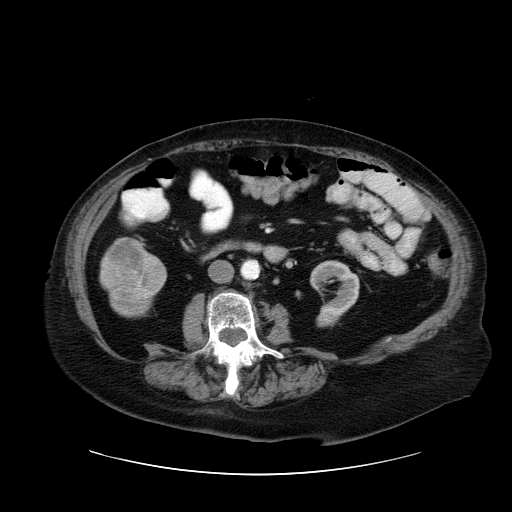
Picture 1: Contrast-enhanced CT, axial slice, soft-tissue window (W 350, L 50).
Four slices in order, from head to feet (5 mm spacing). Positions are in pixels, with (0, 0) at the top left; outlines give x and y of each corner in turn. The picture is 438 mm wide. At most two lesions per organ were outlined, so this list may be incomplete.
- Tumor in the right kidney: 71 mm in long axis, about 75 HU; <outline>121 237 139 241 165 269 163 287 155 293 148 311 135 318 122 317 113 311 99 280 100 263 107 247</outline>
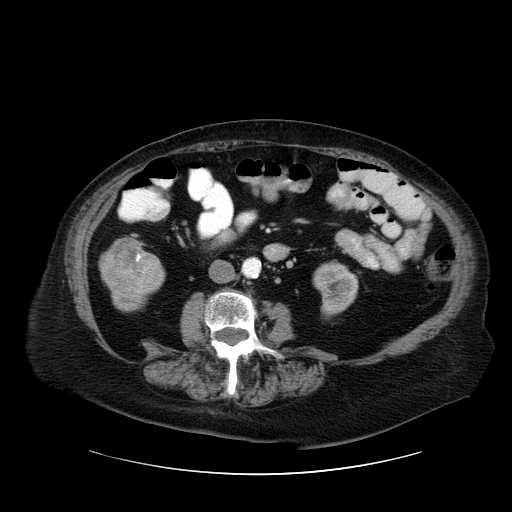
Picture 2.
- Tumor in the right kidney: 66 mm in long axis, mean 75 HU; <outline>121 237 131 237 139 241 147 252 160 259 166 274 160 289 149 297 141 310 132 313 122 313 115 310 98 264 101 253</outline>
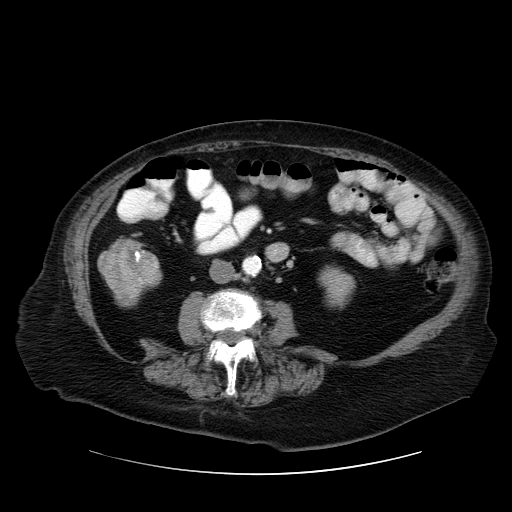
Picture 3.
- Tumor in the right kidney: 61 mm in long axis, about 75 HU; <outline>131 238 159 260 163 272 160 285 144 291 137 305 131 308 121 308 115 304 97 265 100 253 114 241</outline>
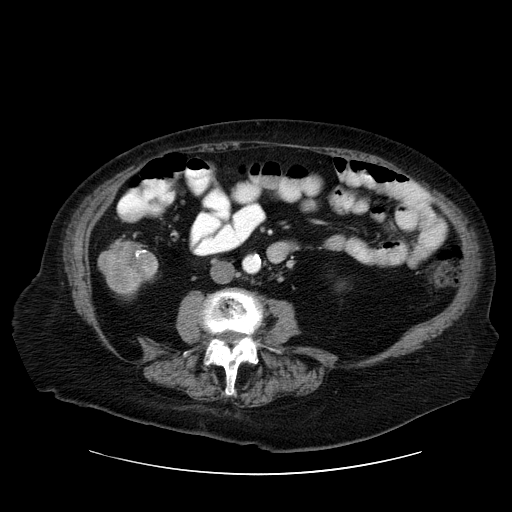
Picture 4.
- Tumor in the right kidney: 55 × 54 mm, averaging 65 HU; <outline>117 240 129 240 141 244 154 254 160 267 159 275 141 286 135 298 128 302 119 302 113 298 104 275 97 266 100 253</outline>
Tissue diagnosis of the tumor in the right kidney: clear cell RCC.